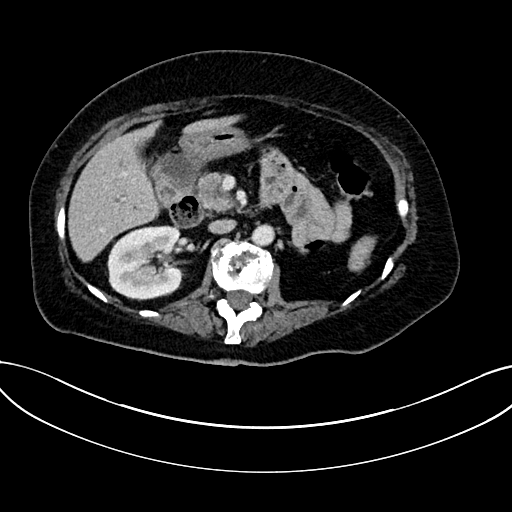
Axial slice of a contrast-enhanced CT, soft-tissue window (W 350, L 50).
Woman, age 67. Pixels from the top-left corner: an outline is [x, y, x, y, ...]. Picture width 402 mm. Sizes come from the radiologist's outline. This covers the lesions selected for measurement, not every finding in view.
Selected for measurement: Tumor in the pancreas: 24 × 19 mm, about 60 HU; outline [209, 177, 219, 177, 221, 178, 221, 181, 220, 186, 225, 191, 226, 194, 225, 200, 222, 203, 212, 203, 210, 204, 206, 203, 203, 200, 201, 194, 201, 187, 205, 178].